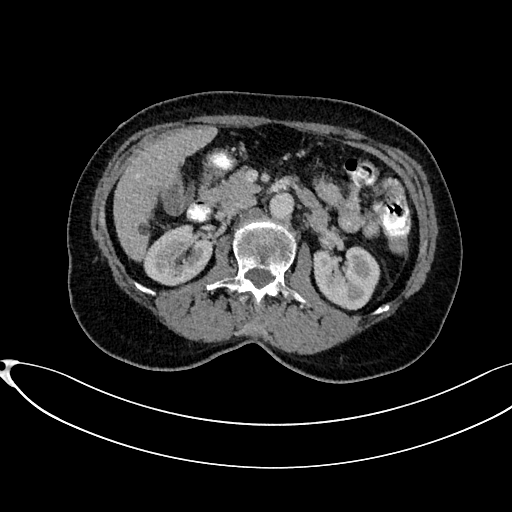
Picture 1: Axial slice of a contrast-enhanced CT (venous phase), soft-tissue window.
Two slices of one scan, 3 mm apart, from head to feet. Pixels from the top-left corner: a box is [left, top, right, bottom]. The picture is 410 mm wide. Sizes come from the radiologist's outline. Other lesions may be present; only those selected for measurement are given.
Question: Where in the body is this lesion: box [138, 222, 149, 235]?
Answer: Lesion in the liver, 1.2 × 1.0 cm.
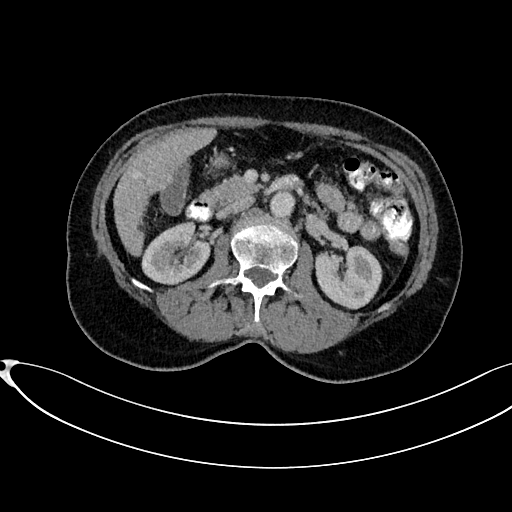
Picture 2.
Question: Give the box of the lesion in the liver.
Answer: Box [138, 223, 146, 231], 0.8 cm in long axis.